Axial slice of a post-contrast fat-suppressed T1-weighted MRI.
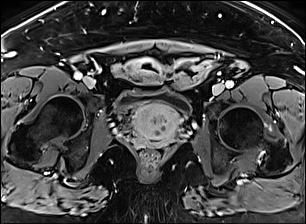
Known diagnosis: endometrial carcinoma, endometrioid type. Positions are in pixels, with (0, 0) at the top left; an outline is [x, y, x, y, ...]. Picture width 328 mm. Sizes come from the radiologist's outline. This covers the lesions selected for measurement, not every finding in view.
- Edge of the endometrial mass: 31 × 27 mm; outline [155, 108, 162, 108, 169, 114, 170, 119, 167, 131, 159, 136, 151, 134, 146, 127, 146, 116, 148, 112]